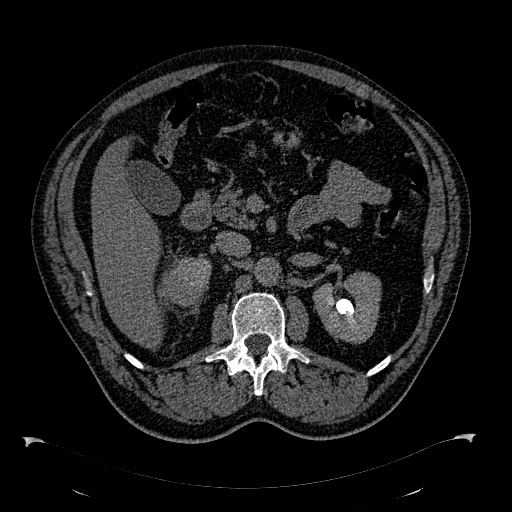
Picture 1: Axial slice of a contrast-enhanced CT (delayed phase), soft-tissue window (W 450, L 110).
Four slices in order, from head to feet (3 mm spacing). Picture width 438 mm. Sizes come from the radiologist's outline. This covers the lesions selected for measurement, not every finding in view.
FINDINGS: The outer part of the mass in the right kidney is seen (55 mm in long axis).
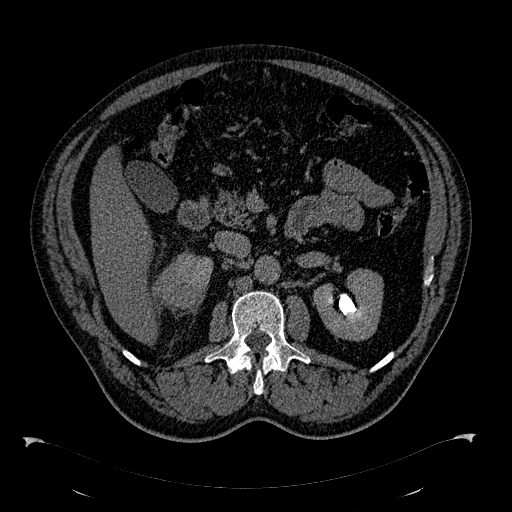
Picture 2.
FINDINGS: The edge of the mass in the right kidney is seen (58 × 44 mm).
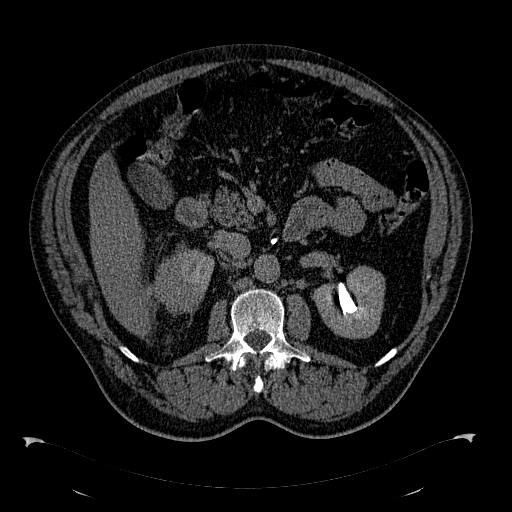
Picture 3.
FINDINGS: Edge of the mass in the right kidney: 60 × 50 mm.
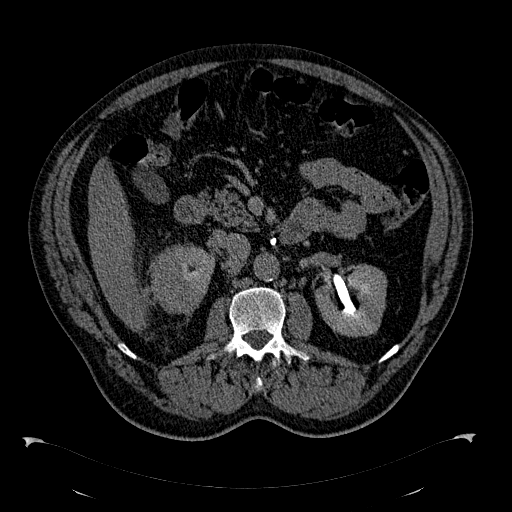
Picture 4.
FINDINGS: A mass in the right kidney is seen (62 mm in long axis, averaging 65 HU).
IMPRESSION: Pathology of the mass in the right kidney: clear cell RCC.